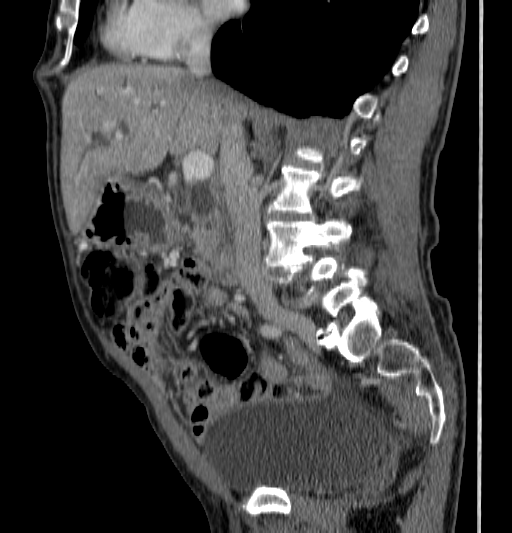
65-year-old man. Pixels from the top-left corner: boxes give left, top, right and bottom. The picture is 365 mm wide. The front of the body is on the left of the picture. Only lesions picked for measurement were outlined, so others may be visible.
Selected for measurement: A mass in the head of the pancreas is seen (3.9 × 2.6 cm, about 85 HU); <box>185 210 227 260</box>.
Tissue diagnosis of the mass in the head of the pancreas: pancreatic ductal adenocarcinoma.
Contrast-enhanced CT (venous phase), sagittal reformat, soft-tissue window (W 450, L 110).